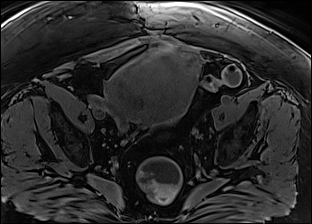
Picture 1: Post-contrast fat-suppressed T1-weighted MRI, axial slice.
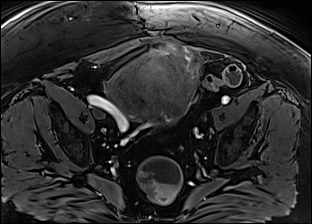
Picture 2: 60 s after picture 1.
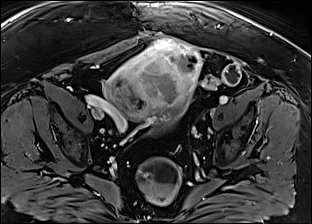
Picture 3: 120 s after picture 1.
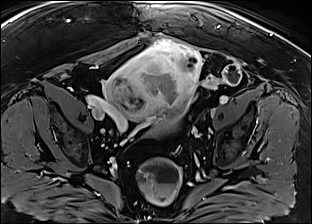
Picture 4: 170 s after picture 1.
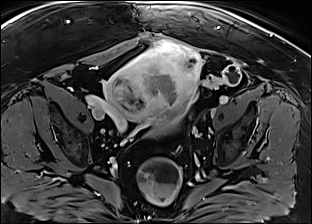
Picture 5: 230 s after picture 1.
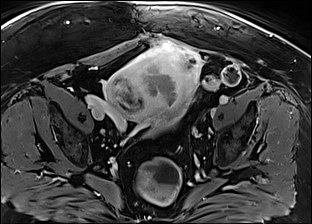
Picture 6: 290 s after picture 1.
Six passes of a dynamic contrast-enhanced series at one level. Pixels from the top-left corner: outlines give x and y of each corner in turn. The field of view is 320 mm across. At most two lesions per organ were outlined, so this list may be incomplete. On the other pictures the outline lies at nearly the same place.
- Tumor-bearing uterus: 10.8 × 8.3 cm; <outline>163 41 173 41 186 46 200 56 202 67 198 85 178 122 157 137 145 138 144 134 151 128 151 125 145 125 140 121 127 118 114 110 105 98 105 85 118 69 149 47</outline>
Compared with picture 1, the tumor-bearing uterus has a signal of 1.2× on picture 2, 2.4× on picture 3, 2.5× on picture 4, 2.6× on picture 5 and 2.6× on picture 6.
Tissue diagnosis of the tumor in the uterus: endometrioid adenocarcinoma of the endometrium.